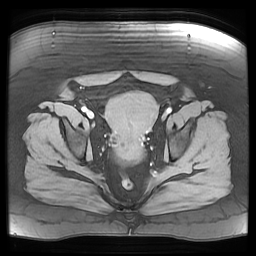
Picture 1: Fat-suppressed T1-weighted MRI, axial slice.
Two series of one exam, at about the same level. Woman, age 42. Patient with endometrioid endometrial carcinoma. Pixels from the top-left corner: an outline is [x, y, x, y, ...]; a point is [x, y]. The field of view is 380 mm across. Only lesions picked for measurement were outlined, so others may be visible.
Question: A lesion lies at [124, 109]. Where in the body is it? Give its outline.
Answer: Tumor in the uterus, 5.0 cm in long axis; outline [122, 105, 128, 105, 126, 112, 132, 126, 131, 137, 129, 135, 130, 130, 121, 107].
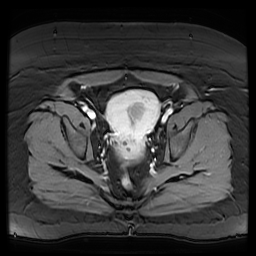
Picture 2: Axial slice of a post-contrast fat-suppressed T1-weighted MRI.
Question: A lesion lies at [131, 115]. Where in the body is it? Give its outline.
Answer: Tumor in the uterus, 4.5 × 3.0 cm; outline [135, 101, 142, 101, 146, 104, 145, 111, 140, 120, 137, 122, 135, 128, 133, 129, 128, 122, 124, 109, 126, 105].